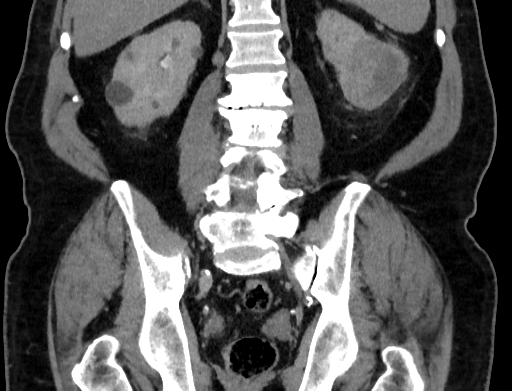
Coronal reformat of a delayed-phase CT, soft-tissue window (W 350, L 50).
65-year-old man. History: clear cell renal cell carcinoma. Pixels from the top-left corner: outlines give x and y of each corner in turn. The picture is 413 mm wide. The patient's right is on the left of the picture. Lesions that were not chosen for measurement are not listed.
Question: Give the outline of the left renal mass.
Answer: <outline>368 34 374 34 383 42 394 43 408 59 408 69 402 82 388 100 374 109 355 106 342 93 340 84 345 52 351 43</outline>, 62 mm in long axis.